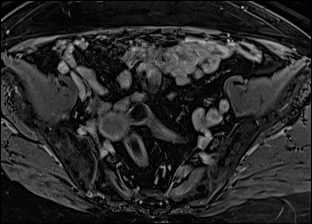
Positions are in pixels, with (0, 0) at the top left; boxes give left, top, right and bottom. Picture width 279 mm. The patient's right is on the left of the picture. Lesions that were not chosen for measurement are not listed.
FINDINGS: The picture shows the edge of the uterus, 30 × 27 mm; <box>98 114 130 141</box>.
Axial slice of a post-contrast fat-suppressed T1-weighted MRI.